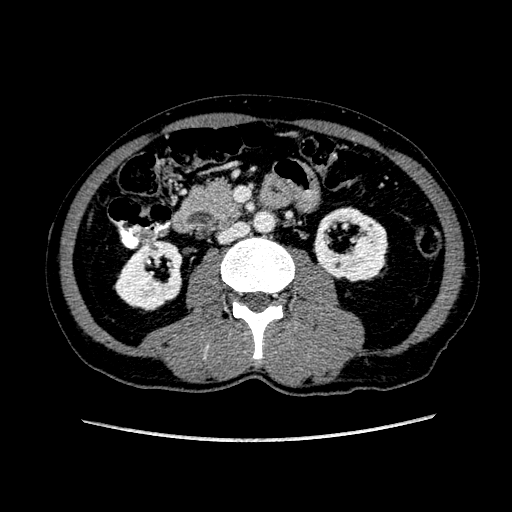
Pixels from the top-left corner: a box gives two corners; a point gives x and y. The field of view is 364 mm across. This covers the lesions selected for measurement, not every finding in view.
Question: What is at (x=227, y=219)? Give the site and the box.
Answer: Outer part of the mass in the pancreas, 18 mm in long axis; box x1=214 y1=215 x2=238 y2=229.
Contrast-enhanced CT (venous phase), axial slice, soft-tissue window.